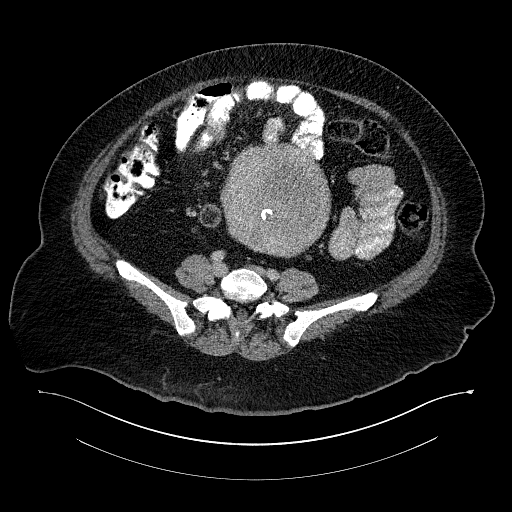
Picture 1: Axial slice of a contrast-enhanced CT, soft-tissue window.
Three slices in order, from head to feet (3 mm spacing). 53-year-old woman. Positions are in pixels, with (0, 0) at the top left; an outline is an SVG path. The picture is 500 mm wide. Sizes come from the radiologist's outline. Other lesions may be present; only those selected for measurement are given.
FINDINGS: The picture shows the uterus with the tumor inside it, 114 × 108 mm; outline M284 144L304 151L317 163L329 194L327 218L319 235L302 251L288 256L266 253L242 243L229 233L222 203V189L234 160L248 148Z.
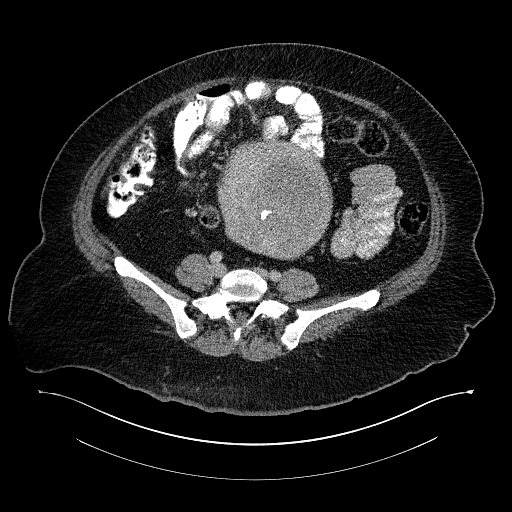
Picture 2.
FINDINGS: The picture shows the uterus with the tumor inside it, 122 × 112 mm; outline M284 141L309 151L319 162L331 194L329 217L316 242L302 254L280 259L239 244L226 236L218 188L230 157L244 144Z.
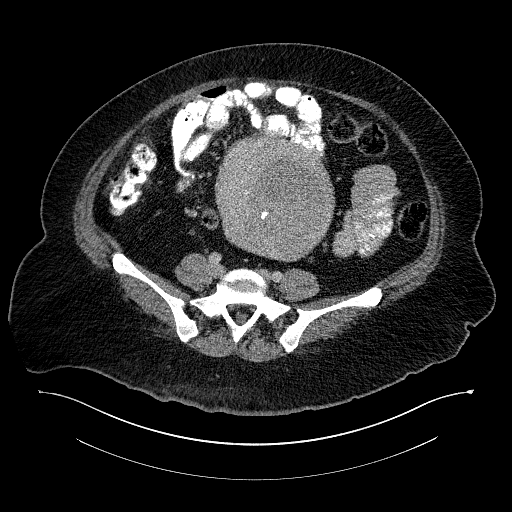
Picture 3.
FINDINGS: The uterus with the tumor inside it is seen (127 mm in long axis); outline M287 139L309 150L321 163L332 192L330 220L321 238L303 255L290 260H278L236 245L224 235L216 187L227 153L242 141Z.
IMPRESSION: Tissue diagnosis of the tumor in the uterus: endometrial carcinoma, endometrioid type.